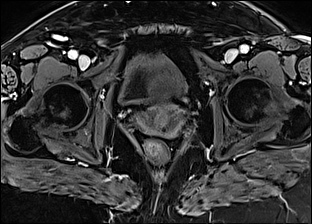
Axial slice of a post-contrast fat-suppressed T1-weighted MRI.
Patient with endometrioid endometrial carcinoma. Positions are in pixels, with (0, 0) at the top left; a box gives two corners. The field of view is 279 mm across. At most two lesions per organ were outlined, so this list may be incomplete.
- Outer part of the uterus: 2.1 cm in long axis; box x1=153 y1=108 x2=168 y2=129